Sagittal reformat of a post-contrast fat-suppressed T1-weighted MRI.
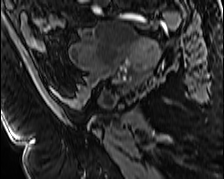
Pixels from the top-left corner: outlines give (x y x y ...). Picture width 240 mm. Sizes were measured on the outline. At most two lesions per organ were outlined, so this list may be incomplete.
| Finding | Details | Position |
|---|---|---|
| Mass in the left ovary | 78 × 55 mm | outline (99 21 121 21 132 26 138 36 121 51 122 57 118 65 112 67 115 70 92 74 71 61 68 51 71 43 80 41 98 42 95 38 95 29) |
| Edge of the tumor in the uterus | 28 × 21 mm | outline (143 43 148 43 156 49 156 51 153 54 150 61 143 62 141 64 135 62 134 56 139 53 141 48 140 45) |